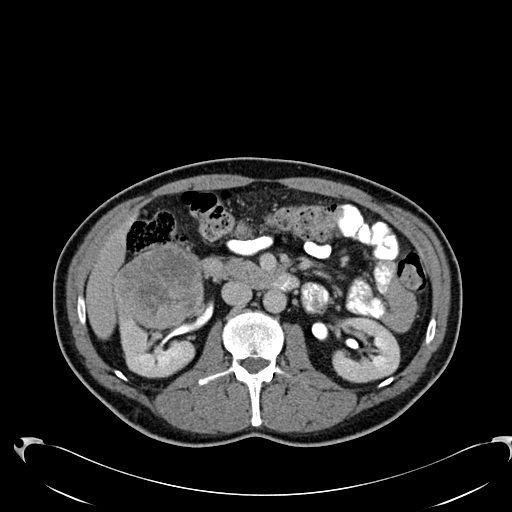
Contrast-enhanced CT (delayed phase), axial slice, soft-tissue window (W 350, L 50), mean of 3 thin slices.
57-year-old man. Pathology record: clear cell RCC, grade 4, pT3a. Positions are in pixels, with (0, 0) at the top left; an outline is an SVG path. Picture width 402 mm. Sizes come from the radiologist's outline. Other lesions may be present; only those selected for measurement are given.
[{"finding": "tumor in the right kidney", "details": "7.2 cm in long axis, averaging 55 HU", "outline": "M171 246L189 252L198 258L202 281V298L198 309L180 322L168 327L153 328L136 322L122 309L115 296L114 278L121 267L140 254L155 248Z"}]